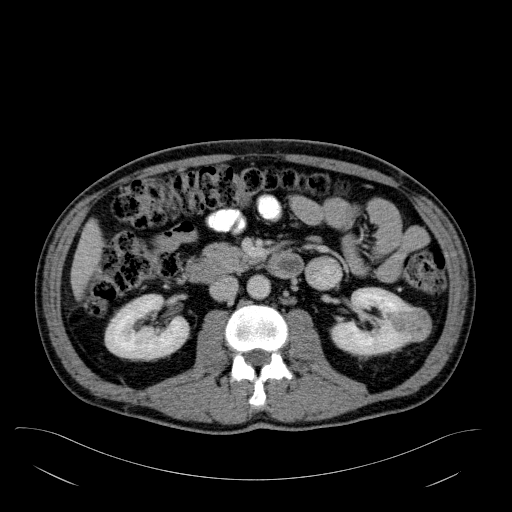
Picture 1: CT, axial slice, soft-tissue window.
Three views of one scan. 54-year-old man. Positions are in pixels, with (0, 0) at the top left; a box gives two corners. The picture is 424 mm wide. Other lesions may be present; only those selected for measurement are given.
Selected for measurement: Tumor in the left kidney: 38 mm in long axis; box x1=387 y1=307 x2=431 y2=341.
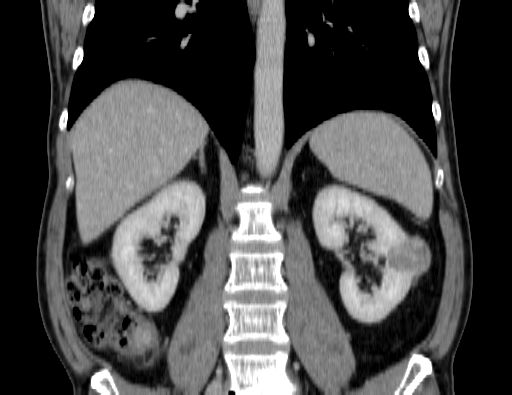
Picture 2: CT, coronal reformat, soft-tissue window (W 360, L 60).
The picture shows a tumor in the left kidney, 39 × 35 mm; box x1=387 y1=236 x2=430 y2=281.
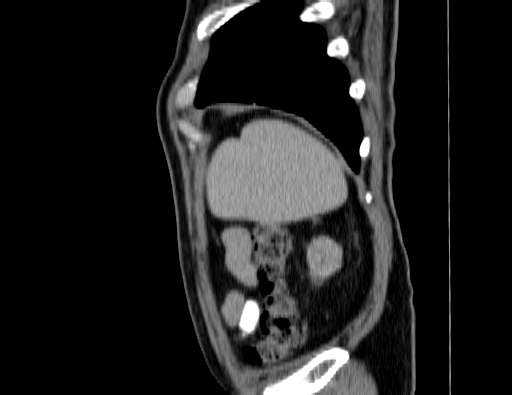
Picture 3: CT, sagittal reformat, soft-tissue window.
A tumor in the left kidney is seen (40 × 29 mm); box x1=308 y1=236 x2=341 y2=282.
Over the whole scan the tumor in the left kidney measures 38 × 28 mm across and 39 mm from top to bottom, about 19 mL.
The tumor in the left kidney proved to be clear cell renal cell carcinoma.